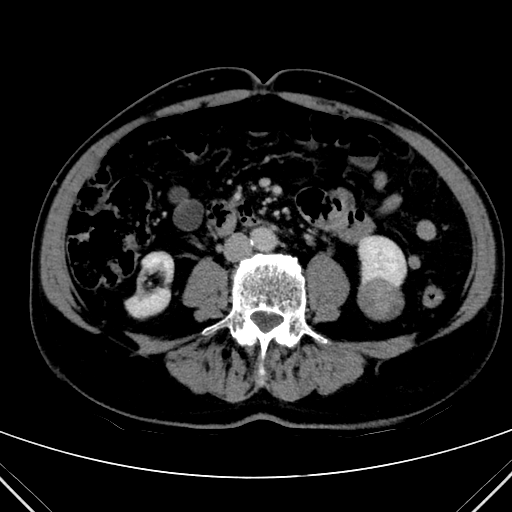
TECHNIQUE: Axial slice of a contrast-enhanced CT, soft-tissue window (W 300, L 70), mean of 3 thin slices.
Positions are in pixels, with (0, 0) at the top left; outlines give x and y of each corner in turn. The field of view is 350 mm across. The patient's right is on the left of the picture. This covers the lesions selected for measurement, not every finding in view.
FINDINGS: A mass in the left kidney is seen (3.4 cm in long axis); <outline>373 278 384 278 394 283 403 296 404 302 400 314 385 320 374 319 362 311 357 302 357 293 360 284</outline>.
IMPRESSION: Pathology of the mass in the left kidney: renal cell carcinoma of the clear cell type.